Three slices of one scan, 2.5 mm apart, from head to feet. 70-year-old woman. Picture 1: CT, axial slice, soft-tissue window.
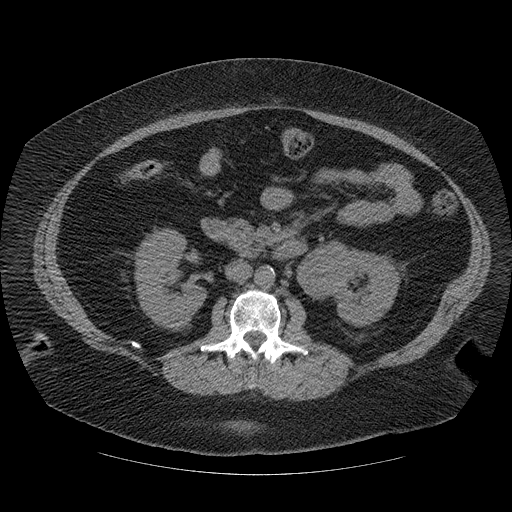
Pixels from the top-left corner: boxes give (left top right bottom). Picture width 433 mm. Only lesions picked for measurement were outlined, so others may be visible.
- Left renal mass: 52 × 40 mm; box (297 242 348 298)
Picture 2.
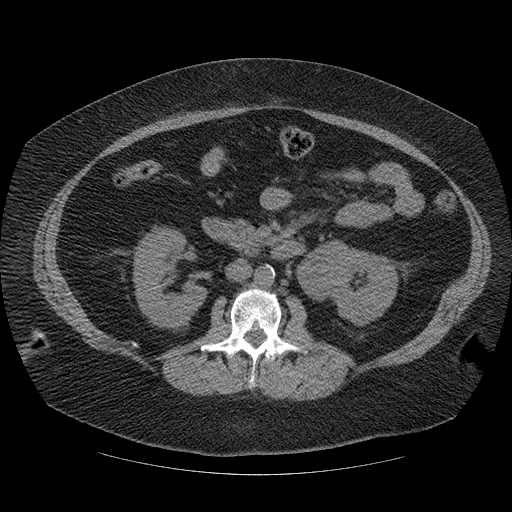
- Left renal mass: 53 × 40 mm; box (296 241 349 298)
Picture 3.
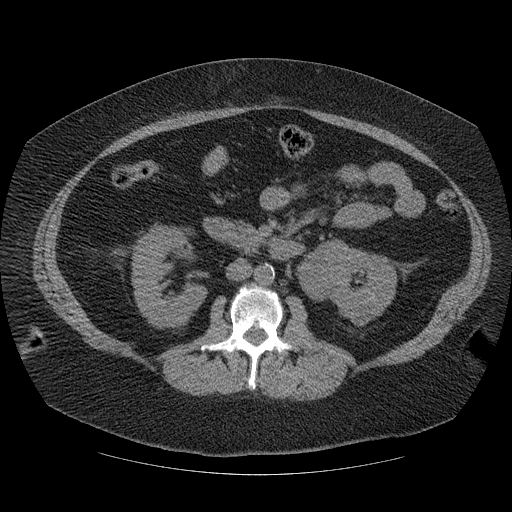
- Left renal mass: 55 × 39 mm; box (298 240 349 299)
Pathology of the left renal mass: clear cell RCC.